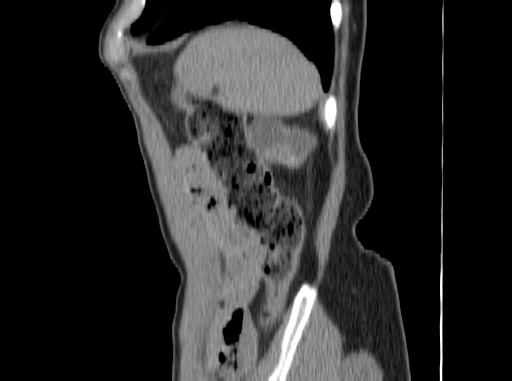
Sagittal reformat of a delayed-phase CT, soft-tissue window (W 400, L 50).
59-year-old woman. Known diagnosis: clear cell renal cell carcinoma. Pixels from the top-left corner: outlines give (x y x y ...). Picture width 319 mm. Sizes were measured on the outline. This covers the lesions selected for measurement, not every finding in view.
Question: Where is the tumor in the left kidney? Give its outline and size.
Answer: Outline (257 116 277 116 285 124 303 128 316 138 315 146 297 167 267 163 262 158 260 149 249 142 249 125), 44 mm in long axis, averaging 40 HU.